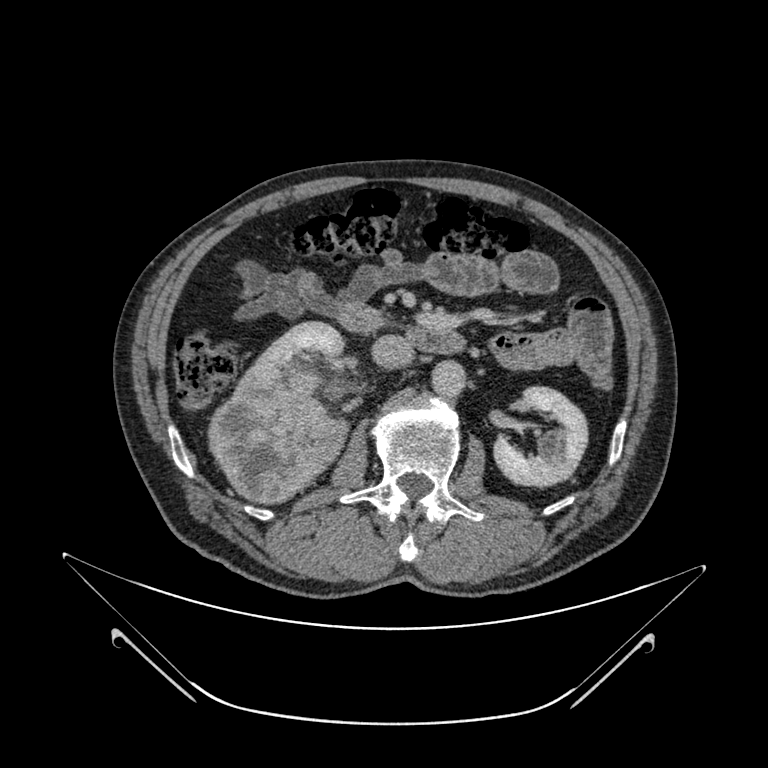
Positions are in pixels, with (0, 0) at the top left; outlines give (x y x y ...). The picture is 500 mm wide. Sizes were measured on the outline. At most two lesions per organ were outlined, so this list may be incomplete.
FINDINGS:
1. Outlined region in the right kidney: 9.2 × 8.9 cm; outline (269 364 304 371 316 377 321 407 343 422 345 431 344 442 318 478 292 500 277 505 260 505 235 493 216 461 210 441 212 417 217 408 228 400 240 378 259 366).
2. Left renal lesion: 2.4 × 2.0 cm; outline (553 429 561 429 567 434 566 455 564 460 559 463 550 463 545 461 538 452 539 437 544 432).
Axial slice of a contrast-enhanced CT (venous phase), soft-tissue window.